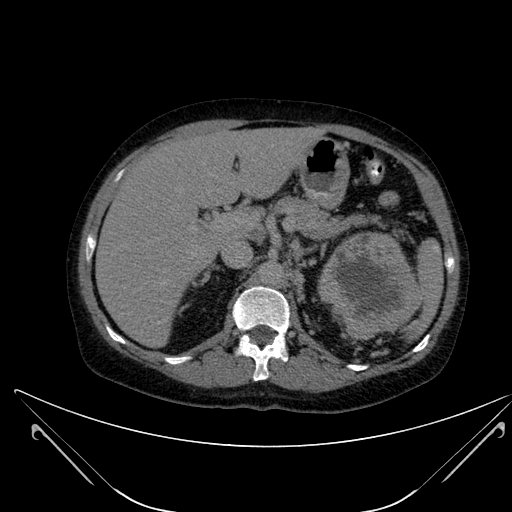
Axial slice of a delayed-phase CT, soft-tissue window (W 400, L 90), mean of 3 thin slices.
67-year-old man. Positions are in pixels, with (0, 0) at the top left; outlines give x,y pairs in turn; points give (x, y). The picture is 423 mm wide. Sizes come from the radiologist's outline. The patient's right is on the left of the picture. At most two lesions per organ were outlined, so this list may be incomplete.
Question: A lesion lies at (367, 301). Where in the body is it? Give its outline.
Answer: Left renal mass, 92 mm in long axis, averaging 50 HU; outline (364,232,387,235,399,244,409,264,420,294,419,306,412,318,402,325,369,339,353,340,320,296,317,288,318,278,330,254,344,239).
Pathology of the left renal mass: clear cell RCC.